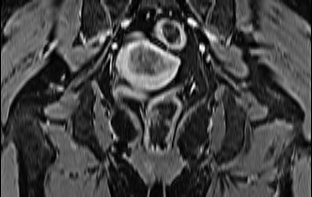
Post-contrast fat-suppressed T1-weighted MRI, coronal reformat.
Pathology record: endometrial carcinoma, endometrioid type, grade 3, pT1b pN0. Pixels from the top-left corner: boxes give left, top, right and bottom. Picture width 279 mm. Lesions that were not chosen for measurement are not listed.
- Uterus (wall and tumor together): 55 mm in long axis; <box>118 40 179 89</box>